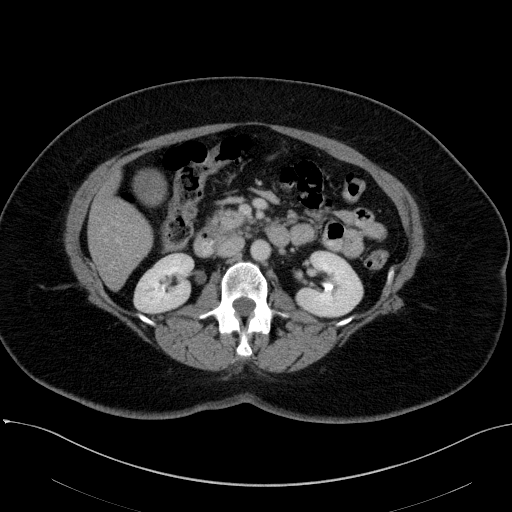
Axial slice of a contrast-enhanced CT, soft-tissue window (W 350, L 50).
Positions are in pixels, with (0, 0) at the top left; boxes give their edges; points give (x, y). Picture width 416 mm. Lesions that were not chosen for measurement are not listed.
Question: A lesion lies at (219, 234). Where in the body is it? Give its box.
Answer: Mass in the head of the pancreas, 18 × 13 mm, mean 45 HU; box (left=207, top=226, right=228, bottom=241).
Tissue diagnosis of the mass in the head of the pancreas: pancreatic ductal adenocarcinoma.